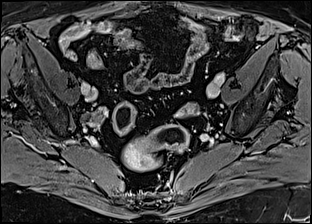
Post-contrast fat-suppressed T1-weighted MRI, axial slice.
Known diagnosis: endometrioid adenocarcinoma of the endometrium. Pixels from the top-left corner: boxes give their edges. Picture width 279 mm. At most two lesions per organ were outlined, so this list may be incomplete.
- Edge of the uterine tumor: 20 × 18 mm; box (left=130, top=147, right=151, bottom=167)